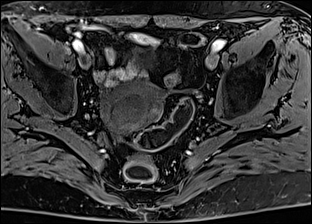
Picture 1: Axial slice of a post-contrast fat-suppressed T1-weighted MRI.
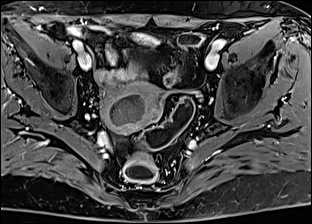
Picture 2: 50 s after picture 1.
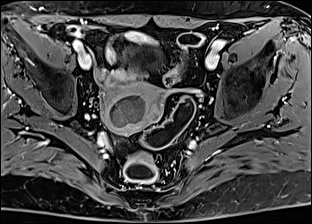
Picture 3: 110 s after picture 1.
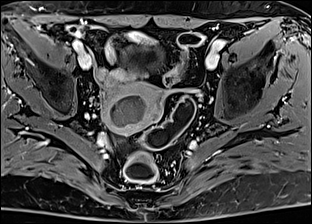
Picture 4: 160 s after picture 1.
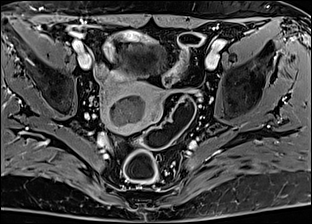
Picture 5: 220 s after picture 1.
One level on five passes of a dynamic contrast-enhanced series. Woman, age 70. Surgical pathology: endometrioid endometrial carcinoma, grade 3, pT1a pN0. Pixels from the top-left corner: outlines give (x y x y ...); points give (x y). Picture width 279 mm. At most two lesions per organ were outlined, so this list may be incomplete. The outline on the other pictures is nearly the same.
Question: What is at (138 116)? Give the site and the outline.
Answer: Tumor-bearing uterus, 56 × 44 mm; outline (137 82 150 86 157 93 158 106 148 125 130 134 119 134 104 125 101 107 106 93 124 83).
Compared with picture 1, the tumor-bearing uterus has a signal of 1.6× on picture 2, 1.7× on picture 3, 1.8× on picture 4 and 1.8× on picture 5.